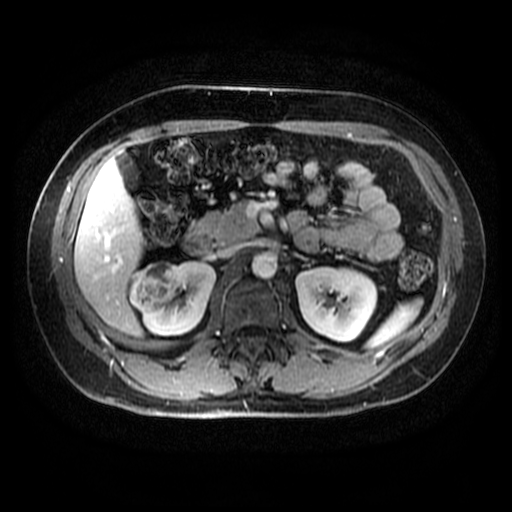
Axial slice of a post-contrast fat-suppressed T1-weighted MRI.
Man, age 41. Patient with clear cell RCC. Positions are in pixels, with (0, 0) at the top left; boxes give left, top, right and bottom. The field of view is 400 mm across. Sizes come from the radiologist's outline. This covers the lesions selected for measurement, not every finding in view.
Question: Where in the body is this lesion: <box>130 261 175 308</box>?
Answer: Mass in the right kidney, 44 × 31 mm.